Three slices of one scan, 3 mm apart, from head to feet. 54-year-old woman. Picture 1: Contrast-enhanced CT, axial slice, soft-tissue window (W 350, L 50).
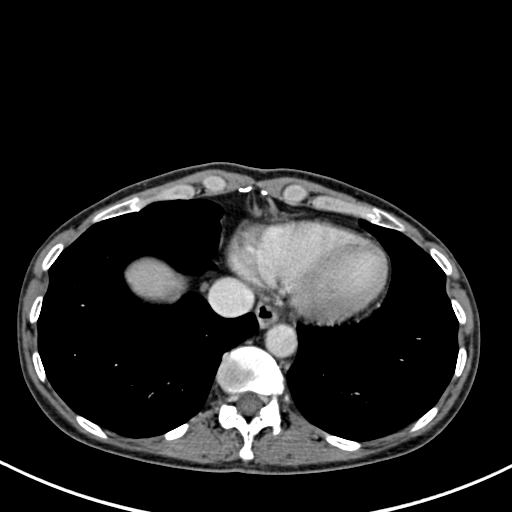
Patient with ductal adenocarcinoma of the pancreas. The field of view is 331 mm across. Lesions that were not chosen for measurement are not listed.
Measured lesion:
- Outer part of the hepatic mass: 12 × 8 mm
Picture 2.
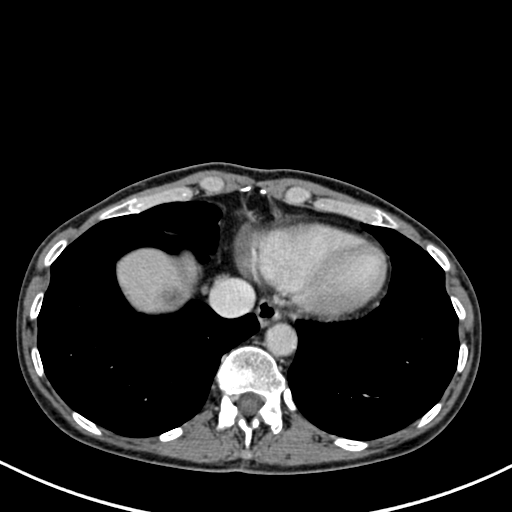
- Edge of the hepatic mass: 20 mm in long axis
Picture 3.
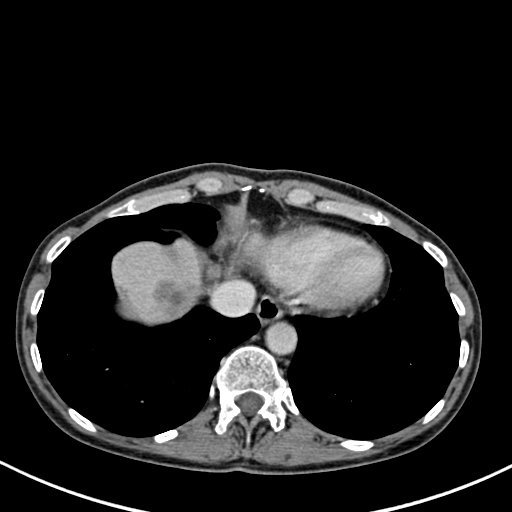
- Hepatic mass: 30 × 26 mm, averaging 65 HU